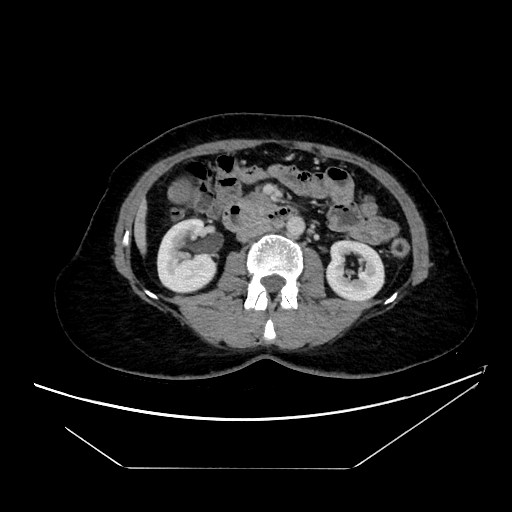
Picture 1: Axial slice of a venous-phase CT, soft-tissue window (W 360, L 60).
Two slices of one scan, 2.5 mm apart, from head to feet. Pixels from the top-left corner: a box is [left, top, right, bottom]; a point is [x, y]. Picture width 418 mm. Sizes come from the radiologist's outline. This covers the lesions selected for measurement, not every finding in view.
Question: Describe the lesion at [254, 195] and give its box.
Answer: Edge of the pancreatic head mass, 1.5 × 1.2 cm; box [249, 192, 266, 205].
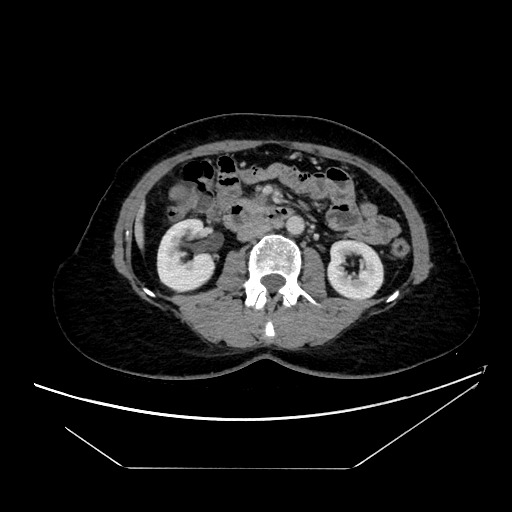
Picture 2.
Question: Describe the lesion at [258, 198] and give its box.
Answer: Outer part of the pancreatic head mass, 1.2 cm in long axis; box [253, 194, 267, 206].